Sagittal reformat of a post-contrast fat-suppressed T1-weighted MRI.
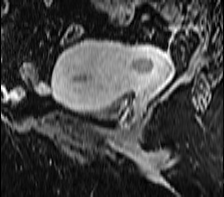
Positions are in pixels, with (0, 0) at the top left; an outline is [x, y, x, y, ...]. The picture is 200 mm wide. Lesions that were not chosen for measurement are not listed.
[{"finding": "uterus (wall and tumor together)", "details": "11.2 × 6.7 cm", "outline": "[85, 38, 119, 40, 125, 45, 156, 45, 170, 56, 174, 67, 173, 75, 166, 87, 146, 103, 146, 106, 137, 106, 134, 92, 129, 91, 111, 103, 103, 111, 71, 111, 57, 102, 52, 90, 52, 72, 59, 54, 69, 45, 76, 45]"}]